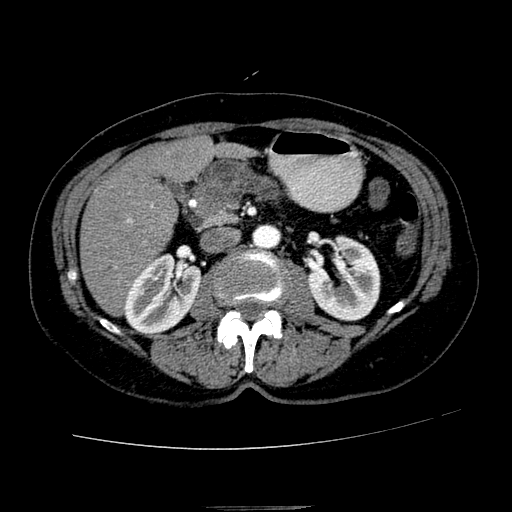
Picture 1: Axial slice of a contrast-enhanced CT, soft-tissue window (W 300, L 70).
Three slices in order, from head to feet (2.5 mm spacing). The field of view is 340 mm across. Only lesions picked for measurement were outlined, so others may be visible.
FINDINGS: Lesion in the pancreas: 1.8 × 1.6 cm, averaging 25 HU.
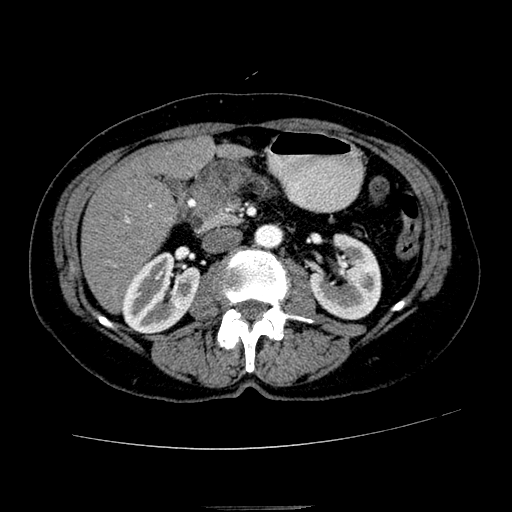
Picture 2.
FINDINGS: Lesion in the pancreas: 1.6 × 1.4 cm, averaging 30 HU.
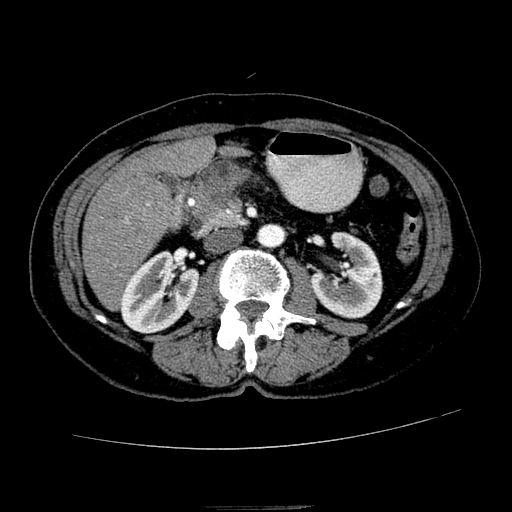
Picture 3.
FINDINGS: A lesion in the pancreas is seen (1.4 × 1.4 cm, averaging 20 HU).